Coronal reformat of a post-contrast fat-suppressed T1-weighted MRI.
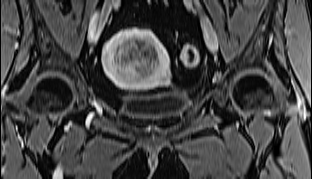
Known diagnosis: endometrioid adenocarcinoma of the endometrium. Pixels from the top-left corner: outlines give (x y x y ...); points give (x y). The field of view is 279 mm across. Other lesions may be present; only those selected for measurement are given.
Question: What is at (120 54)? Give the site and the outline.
Answer: Tumor-bearing uterus, 66 × 60 mm; outline (121 29 150 29 165 47 171 72 162 84 141 91 124 91 116 86 103 68 102 47).